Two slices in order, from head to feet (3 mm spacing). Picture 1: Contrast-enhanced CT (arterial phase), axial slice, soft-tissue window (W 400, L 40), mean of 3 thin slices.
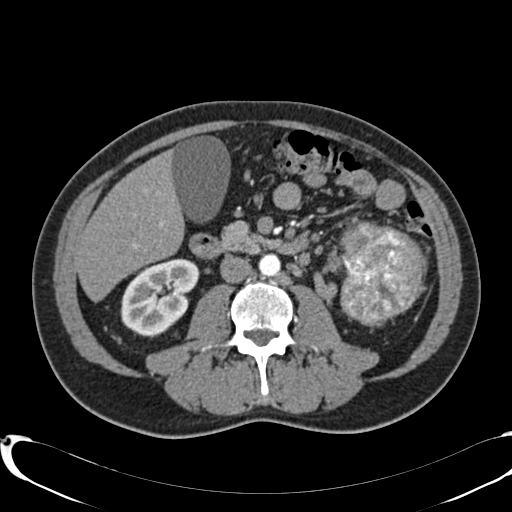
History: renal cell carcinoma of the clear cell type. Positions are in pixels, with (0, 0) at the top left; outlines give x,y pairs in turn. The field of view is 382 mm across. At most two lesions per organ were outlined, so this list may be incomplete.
FINDINGS: The picture shows the region outlined for the tumor in the left kidney, 79 × 64 mm, about 90 HU; outline (359,221,376,223,403,233,417,245,427,266,425,282,418,297,398,316,373,325,351,319,345,311,341,297,351,268,350,257,343,248,342,240,347,227).
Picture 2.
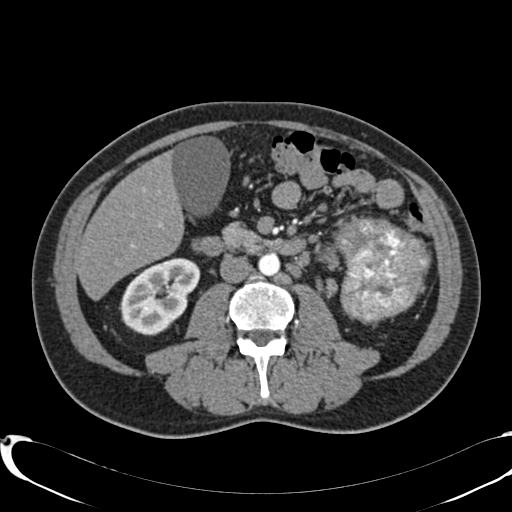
FINDINGS: The region outlined for the tumor in the left kidney is seen (81 mm in long axis, mean 95 HU); outline (355,216,374,217,400,228,417,237,429,255,429,270,418,298,404,310,380,321,365,323,351,318,346,313,341,300,341,288,348,270,348,260,337,246,335,234,342,221).